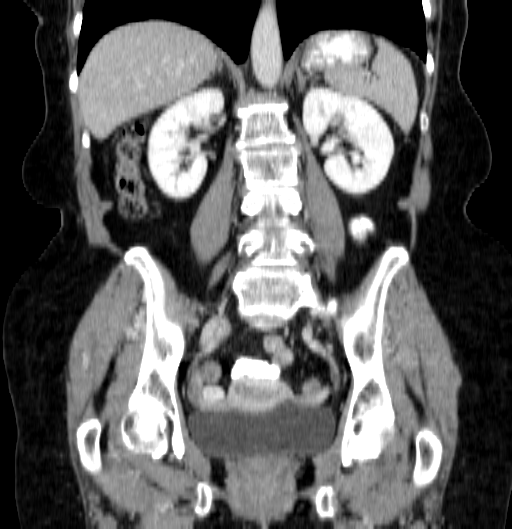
CT, coronal reformat, soft-tissue window (W 350, L 50).
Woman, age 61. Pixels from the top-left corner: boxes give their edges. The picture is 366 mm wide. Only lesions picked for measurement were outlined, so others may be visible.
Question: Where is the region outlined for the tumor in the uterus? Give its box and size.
Answer: Box (left=226, top=378, right=293, bottom=410), 4.9 cm in long axis.
Tissue diagnosis of the tumor in the uterus: endometrial carcinoma, endometrioid type.